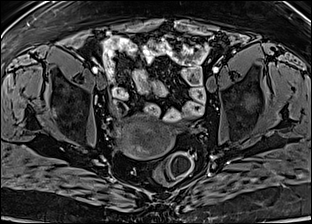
Picture 1: Axial slice of a post-contrast fat-suppressed T1-weighted MRI.
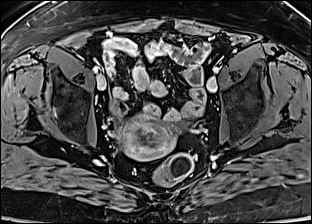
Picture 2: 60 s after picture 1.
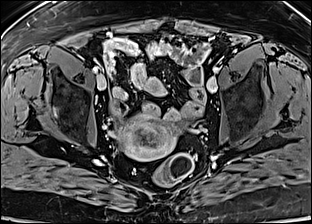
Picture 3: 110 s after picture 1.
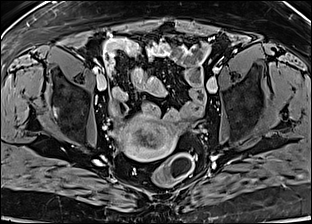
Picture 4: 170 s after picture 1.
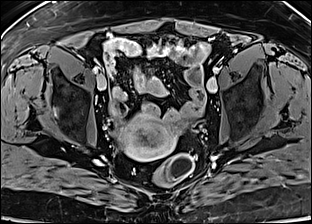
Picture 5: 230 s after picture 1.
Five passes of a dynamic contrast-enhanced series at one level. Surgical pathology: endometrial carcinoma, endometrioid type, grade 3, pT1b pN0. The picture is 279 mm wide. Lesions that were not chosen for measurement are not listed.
FINDINGS: Uterus with the tumor inside it: 5.1 × 4.3 cm.
Compared with picture 1, the uterus with the tumor inside it has a signal of 1.6× on picture 2, 1.7× on picture 3, 1.8× on picture 4 and 1.9× on picture 5.